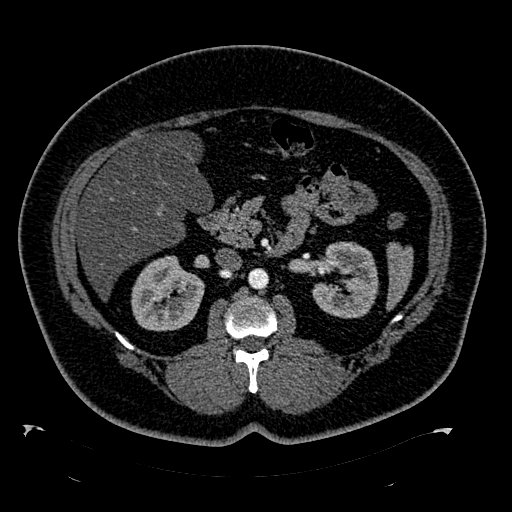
Picture 1: Contrast-enhanced CT, axial slice, soft-tissue window (W 400, L 90), mean of 3 thin slices.
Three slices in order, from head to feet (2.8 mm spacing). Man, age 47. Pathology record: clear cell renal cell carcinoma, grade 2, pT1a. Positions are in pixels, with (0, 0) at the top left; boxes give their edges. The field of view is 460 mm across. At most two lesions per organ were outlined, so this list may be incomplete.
The outer part of the left renal mass is seen (12 × 9 mm); box (left=339, top=265, right=351, bottom=274).
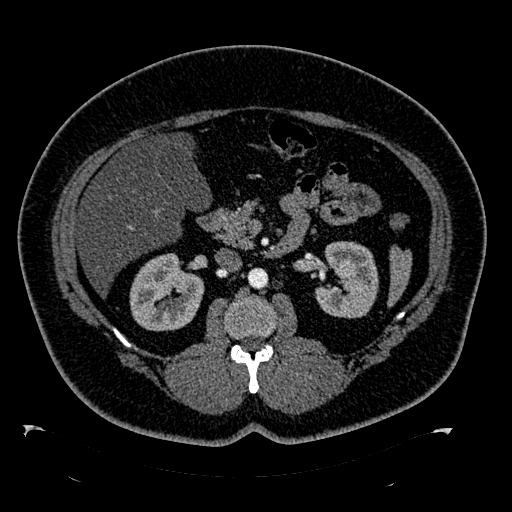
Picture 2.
Outer part of the left renal mass: 19 × 18 mm; box (left=335, top=260, right=355, bottom=278).
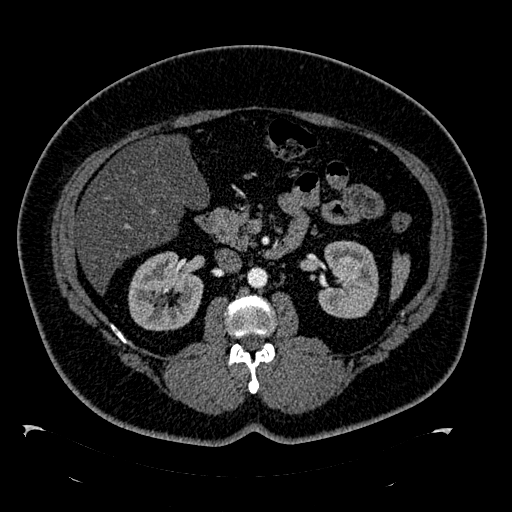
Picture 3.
Left renal mass: 25 mm in long axis, about 130 HU; box (left=333, top=257, right=360, bottom=280).